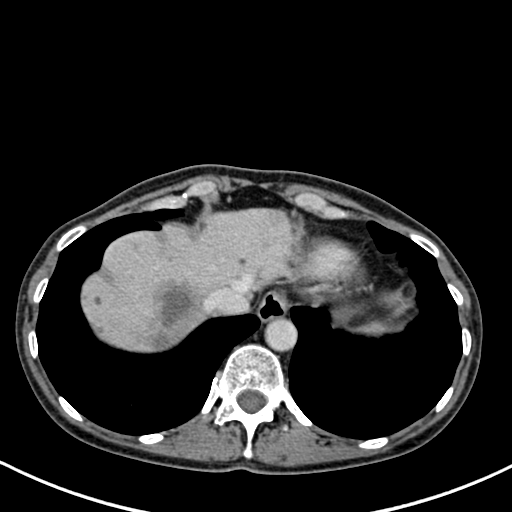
Axial slice of a contrast-enhanced CT, soft-tissue window (W 350, L 50).
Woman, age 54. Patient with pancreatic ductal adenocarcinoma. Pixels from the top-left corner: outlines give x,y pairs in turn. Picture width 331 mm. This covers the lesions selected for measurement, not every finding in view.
The outer part of the mass in the liver (no. 1) is seen (14 mm in long axis); outline (158,332,165,332,169,334,170,338,170,343,169,345,163,350,157,350,152,345,153,336). A mass in the liver (no. 2) is seen (35 × 31 mm, mean 50 HU); outline (170,276,179,276,190,279,196,285,200,296,199,306,188,322,172,327,164,326,156,321,153,314,152,293,162,280).